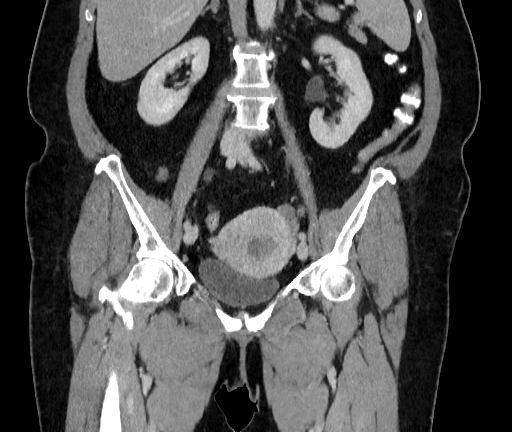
Contrast-enhanced CT (venous phase), coronal reformat, soft-tissue window (W 350, L 50).
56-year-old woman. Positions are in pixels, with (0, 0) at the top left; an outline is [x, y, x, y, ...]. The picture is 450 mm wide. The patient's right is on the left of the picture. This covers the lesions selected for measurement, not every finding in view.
- Uterus with the tumor inside it: 7.1 cm in long axis, averaging 90 HU; outline [256, 207, 266, 207, 281, 213, 292, 229, 295, 239, 291, 257, 284, 267, 271, 276, 257, 279, 237, 272, 218, 259, 216, 254, 220, 240, 218, 234, 239, 213]
Tissue diagnosis of the tumor in the uterus: endometrial carcinoma, endometrioid type.